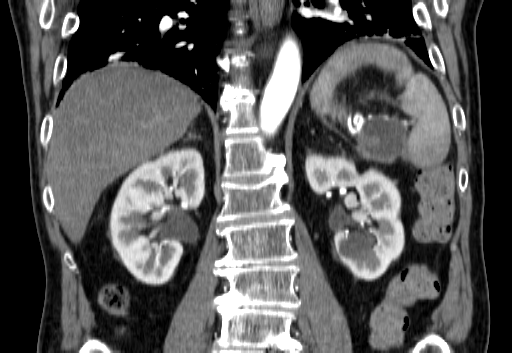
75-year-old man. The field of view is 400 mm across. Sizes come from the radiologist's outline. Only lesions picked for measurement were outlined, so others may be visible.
- Mass in the pancreas: 43 × 38 mm
Arterial-phase CT, coronal reformat, soft-tissue window (W 360, L 60).